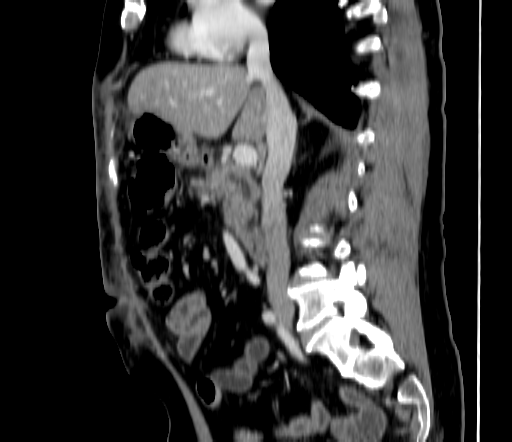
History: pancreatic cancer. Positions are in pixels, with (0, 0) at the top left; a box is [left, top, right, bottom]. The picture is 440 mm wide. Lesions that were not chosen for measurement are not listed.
Selected for measurement: The picture shows a peripancreatic lymph node, 30 × 8 mm; box [256, 142, 265, 176].
Contrast-enhanced CT (venous phase), sagittal reformat, soft-tissue window.